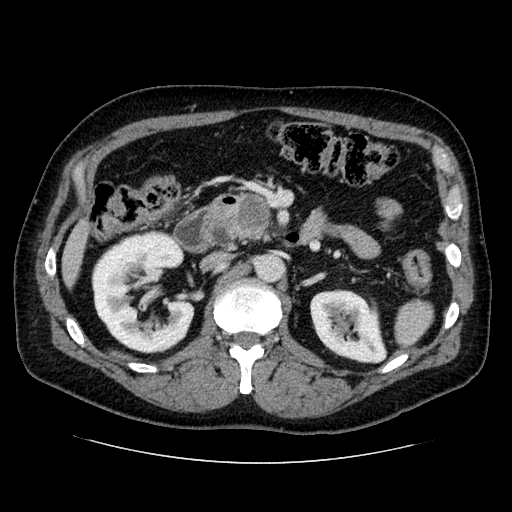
Picture 1: Axial slice of a venous-phase CT, soft-tissue window (W 350, L 50).
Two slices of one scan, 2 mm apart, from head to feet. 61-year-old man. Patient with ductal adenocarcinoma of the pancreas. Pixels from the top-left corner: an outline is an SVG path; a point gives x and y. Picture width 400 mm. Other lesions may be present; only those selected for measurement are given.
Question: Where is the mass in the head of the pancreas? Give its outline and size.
Answer: Outline M250 195H258L264 198L268 207L270 216L268 223L264 227L255 232L248 233L241 230L238 227L236 223V211L239 202L244 197Z, 3.1 × 2.7 cm, mean 55 HU.
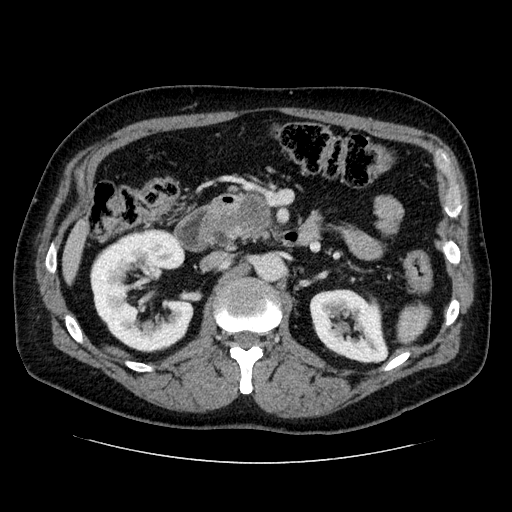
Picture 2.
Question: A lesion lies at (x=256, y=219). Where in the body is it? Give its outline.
Answer: Mass in the head of the pancreas, 4.2 × 2.9 cm, averaging 55 HU; outline M247 195H257L267 203L270 221L268 225L258 231L234 234L224 231L219 226V215L236 207Z.